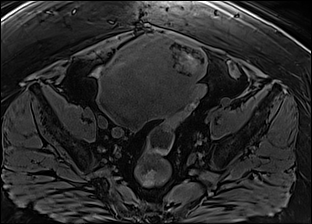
Picture 1: Axial slice of a post-contrast fat-suppressed T1-weighted MRI.
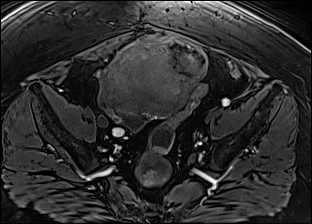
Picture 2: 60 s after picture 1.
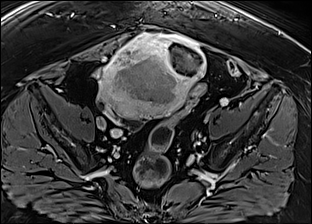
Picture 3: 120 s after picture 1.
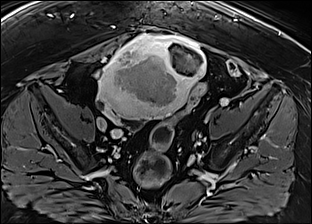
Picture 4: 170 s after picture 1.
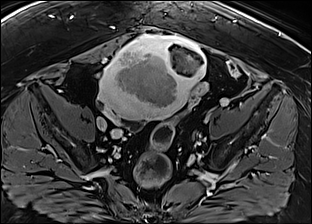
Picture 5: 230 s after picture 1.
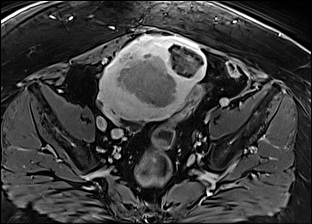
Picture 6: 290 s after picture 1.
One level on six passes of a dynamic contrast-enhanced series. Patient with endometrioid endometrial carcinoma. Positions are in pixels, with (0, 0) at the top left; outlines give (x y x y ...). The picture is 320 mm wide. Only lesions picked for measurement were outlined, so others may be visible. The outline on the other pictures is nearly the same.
[{"finding": "tumor-bearing uterus", "details": "12.3 × 8.8 cm", "outline": "(146 34 157 34 199 49 206 58 205 73 190 90 183 107 167 118 149 121 134 133 114 124 97 106 98 83 104 68 119 50 136 38)"}]
Compared with picture 1, the tumor-bearing uterus has a signal of 1.3× on picture 2, 2.3× on picture 3, 2.3× on picture 4, 2.3× on picture 5 and 2.3× on picture 6.